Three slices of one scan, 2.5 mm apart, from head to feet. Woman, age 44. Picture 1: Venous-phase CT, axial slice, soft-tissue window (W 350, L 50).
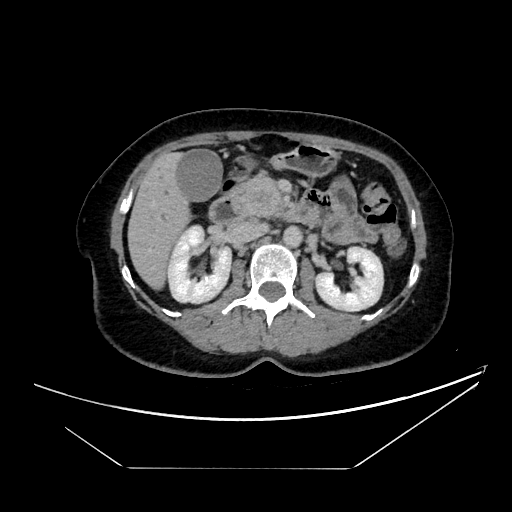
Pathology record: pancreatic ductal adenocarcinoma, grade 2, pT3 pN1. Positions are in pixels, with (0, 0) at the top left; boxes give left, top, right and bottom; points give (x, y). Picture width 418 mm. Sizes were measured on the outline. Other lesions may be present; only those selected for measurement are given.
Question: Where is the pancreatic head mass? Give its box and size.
Answer: <box>244 177 278 214</box>, 3.3 × 2.8 cm, about 90 HU.
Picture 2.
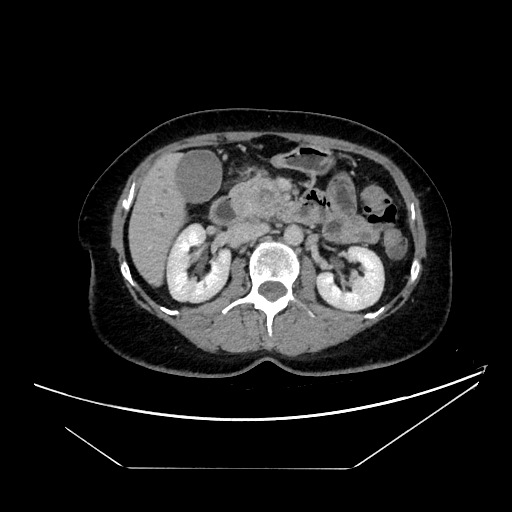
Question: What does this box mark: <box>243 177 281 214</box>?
Answer: Pancreatic head mass, 3.4 × 2.8 cm, about 80 HU.
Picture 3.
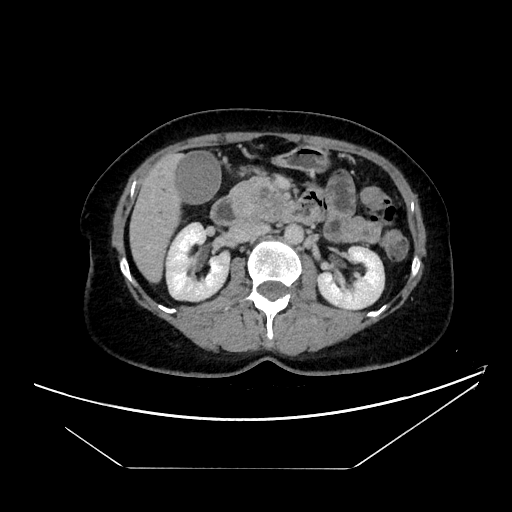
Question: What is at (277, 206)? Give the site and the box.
Answer: Pancreatic head mass, 3.9 × 3.0 cm, mean 75 HU; <box>241 177 285 216</box>.